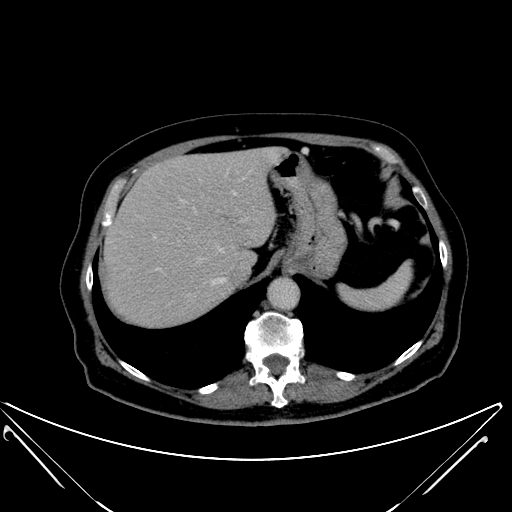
Picture 1: Axial slice of a contrast-enhanced CT, soft-tissue window (W 300, L 70), mean of 3 thin slices.
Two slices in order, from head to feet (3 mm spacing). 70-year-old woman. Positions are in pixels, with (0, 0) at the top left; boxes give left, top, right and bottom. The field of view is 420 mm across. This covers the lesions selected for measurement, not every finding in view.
Measured lesion: The picture shows the edge of the perigastric lymph node, 6 × 5 mm; <box>288 233 294 238</box>.
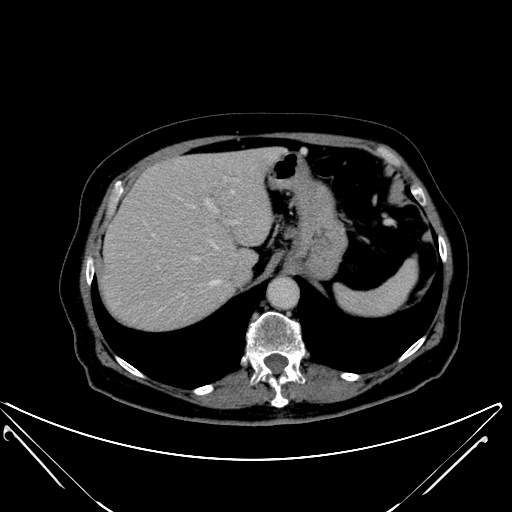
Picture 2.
A perigastric lymph node is seen (10 mm in short axis); <box>283 226 296 239</box>.